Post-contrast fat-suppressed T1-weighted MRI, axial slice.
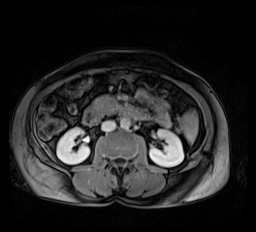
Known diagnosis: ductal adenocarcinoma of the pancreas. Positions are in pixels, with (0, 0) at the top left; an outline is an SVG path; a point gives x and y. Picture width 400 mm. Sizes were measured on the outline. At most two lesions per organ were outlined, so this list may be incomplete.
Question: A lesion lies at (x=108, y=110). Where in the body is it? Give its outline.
Answer: Pancreatic mass, 43 mm in long axis; outline M108 95L117 100L119 104V110L115 113L99 115L93 108L94 99L101 96Z.